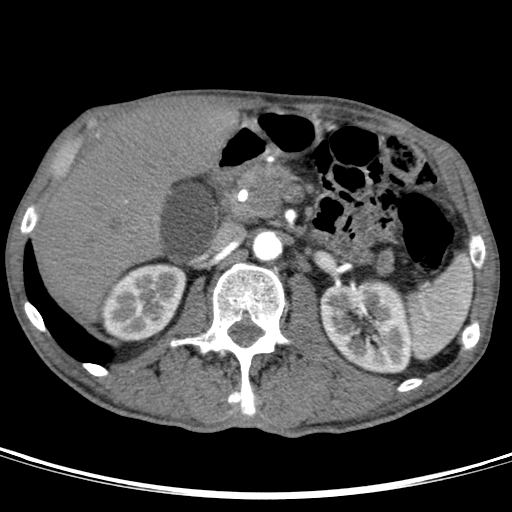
Picture 1: Contrast-enhanced CT (arterial phase), axial slice, soft-tissue window (W 350, L 50), mean of 3 thin slices.
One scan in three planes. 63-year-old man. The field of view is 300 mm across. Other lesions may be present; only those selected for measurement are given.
A tumor in the pancreas is seen (2.7 × 2.0 cm).
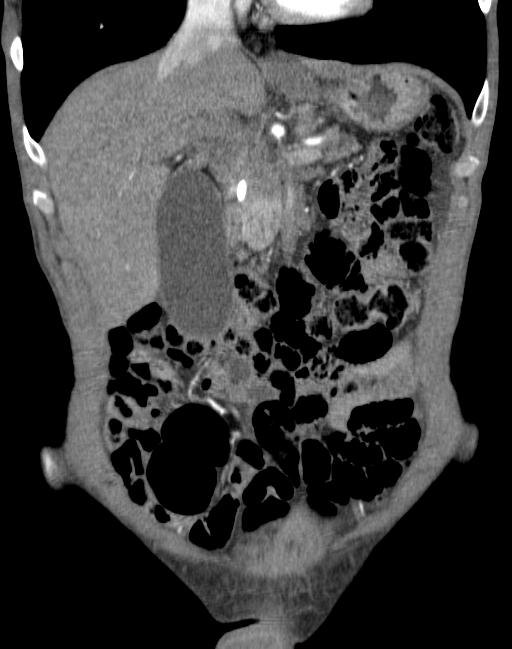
Picture 2: Contrast-enhanced CT (arterial phase), coronal reformat, soft-tissue window.
A tumor in the pancreas is seen (2.4 cm in long axis).
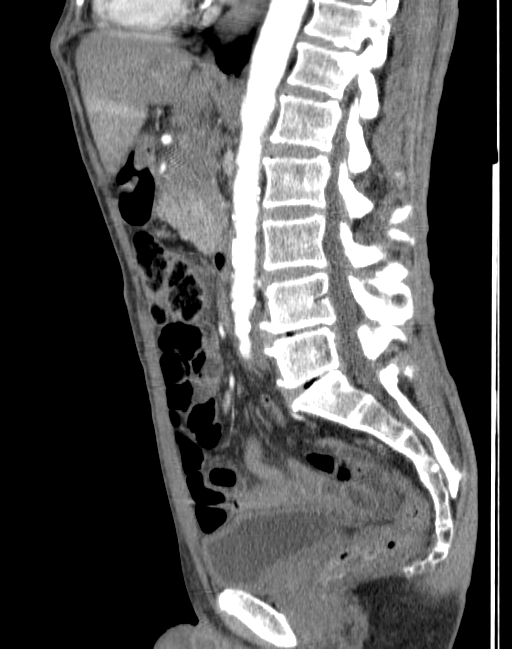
Picture 3: Sagittal reformat of an arterial-phase CT, soft-tissue window (W 350, L 50).
Tumor in the pancreas: 2.8 cm in long axis.
In three dimensions the tumor in the pancreas is 2.7 × 2.0 × 1.3 cm (long axis, short axis, height), with a volume near 4.0 mL.
Pathology of the tumor in the pancreas: pancreatic ductal adenocarcinoma.